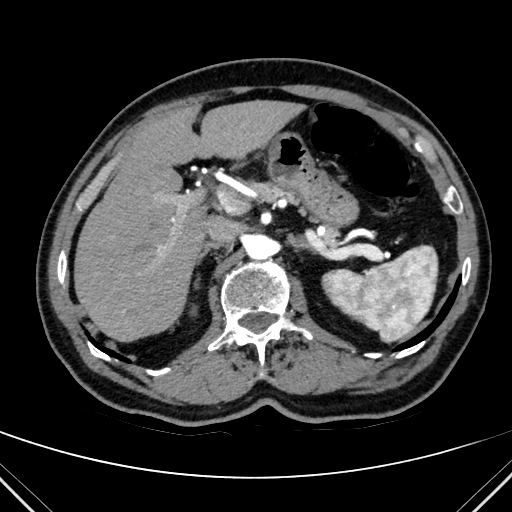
Picture 1: Contrast-enhanced CT (arterial phase), axial slice, soft-tissue window.
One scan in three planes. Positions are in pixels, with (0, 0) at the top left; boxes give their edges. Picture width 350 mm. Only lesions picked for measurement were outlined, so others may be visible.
- Outer part of the lesion in the right adrenal gland: 8 × 4 mm; box (left=194, top=278, right=200, bottom=289)
- Left adrenal lesion: 9 mm in long axis; box (left=295, top=234, right=307, bottom=244)
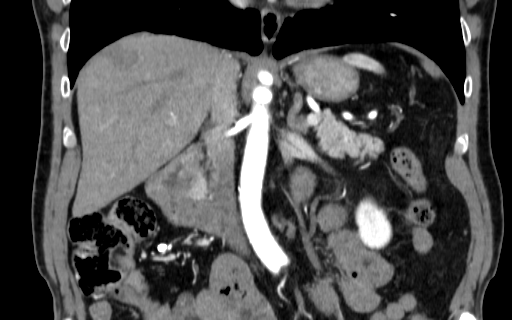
Picture 2: Coronal reformat of an arterial-phase CT, soft-tissue window (W 350, L 50).
- Left adrenal lesion: 10 × 7 mm; box (left=295, top=115, right=306, bottom=126)
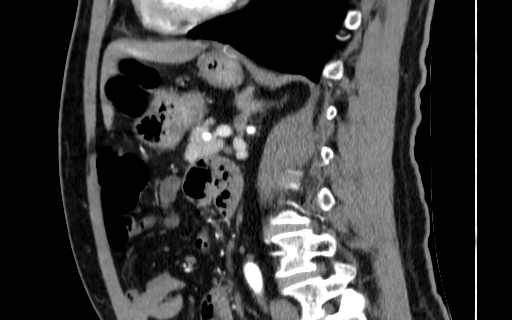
Picture 3: Contrast-enhanced CT (arterial phase), sagittal reformat, soft-tissue window (W 350, L 50).
- Left adrenal lesion: 9 × 7 mm; box (left=233, top=115, right=244, bottom=126)
In three dimensions the left adrenal lesion is 9 × 7 × 8 mm (long axis, short axis, height), with a volume near 0.3 mL.